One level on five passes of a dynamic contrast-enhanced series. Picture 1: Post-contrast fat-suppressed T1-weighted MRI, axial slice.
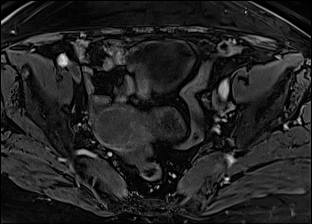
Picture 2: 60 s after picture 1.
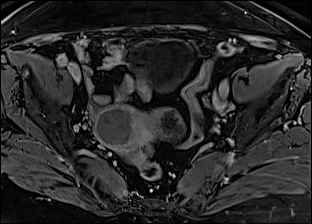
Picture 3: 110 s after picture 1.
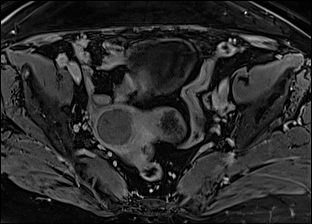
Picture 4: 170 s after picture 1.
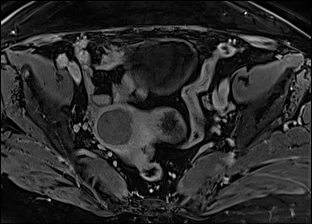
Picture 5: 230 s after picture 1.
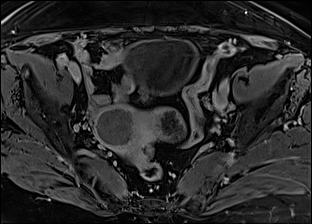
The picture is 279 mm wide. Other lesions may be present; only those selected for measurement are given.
FINDINGS: Uterus (wall and tumor together): 85 × 51 mm.
Signal of the uterus (wall and tumor together), relative to picture 1: 1.4× on picture 2, 1.4× on picture 3, 1.4× on picture 4 and 1.4× on picture 5.
IMPRESSION: Pathology of the tumor in the uterus: endometrioid adenocarcinoma of the endometrium.